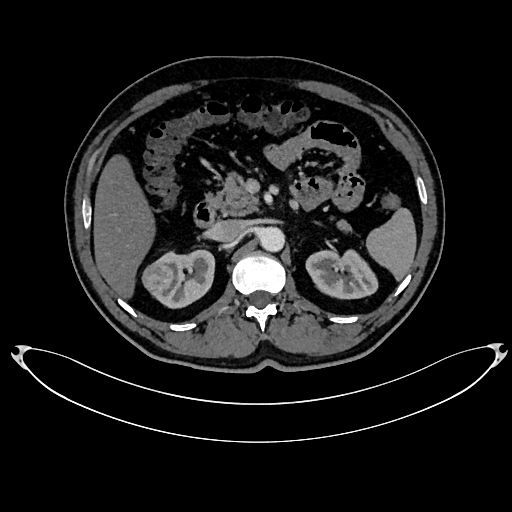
Picture 1: Axial slice of an arterial-phase CT, soft-tissue window.
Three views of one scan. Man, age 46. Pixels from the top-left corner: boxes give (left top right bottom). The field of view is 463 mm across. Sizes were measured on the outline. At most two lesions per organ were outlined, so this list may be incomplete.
FINDINGS: A tumor in the right kidney is seen (3.0 cm in long axis); box (141 263 173 294).
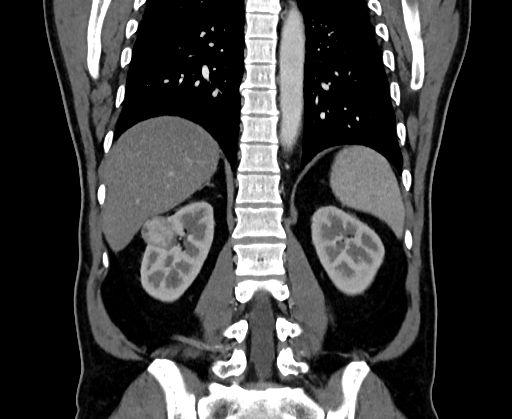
Picture 2: Coronal reformat of an arterial-phase CT, soft-tissue window.
FINDINGS: A tumor in the right kidney is seen (3.1 × 2.8 cm); box (141 216 173 246).
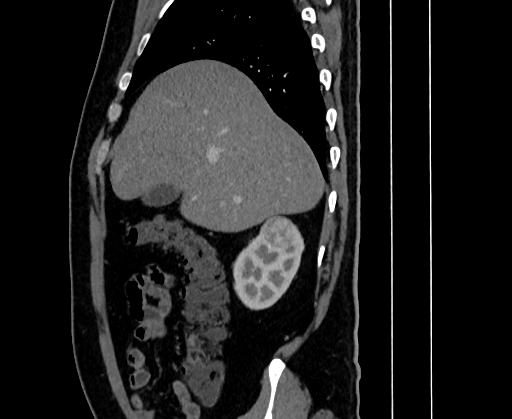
Picture 3: Sagittal reformat of an arterial-phase CT, soft-tissue window.
FINDINGS: Tumor in the right kidney: 3.1 × 2.6 cm; box (262 216 294 246).
Whole tumor in the right kidney: 3.1 × 2.8 cm across and 2.8 cm from top to bottom; volume about 11 mL. Its size fits the recorded stage, pT1a.
IMPRESSION: Pathology of the tumor in the right kidney: clear cell RCC.